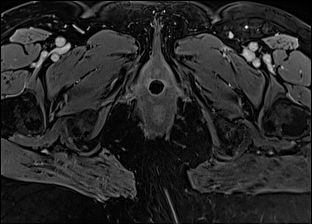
Axial slice of a post-contrast fat-suppressed T1-weighted MRI.
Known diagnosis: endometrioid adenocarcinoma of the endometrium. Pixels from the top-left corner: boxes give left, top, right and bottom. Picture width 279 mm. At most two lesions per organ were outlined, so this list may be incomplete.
Small part of the right inguinal lymph node: <box>48 23 51 26</box>.